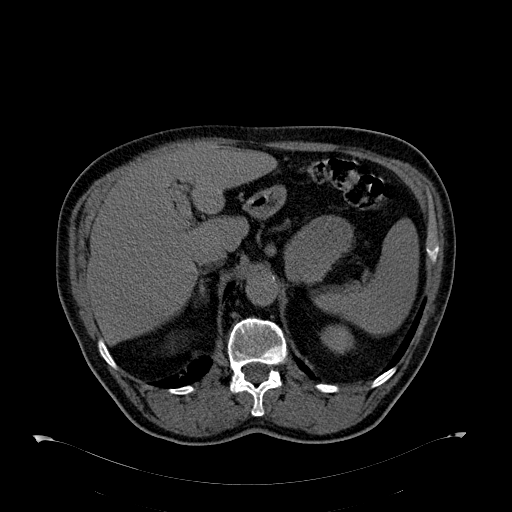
Picture 1: Axial slice of a contrast-enhanced CT (delayed phase), soft-tissue window (W 450, L 110), mean of 3 thin slices.
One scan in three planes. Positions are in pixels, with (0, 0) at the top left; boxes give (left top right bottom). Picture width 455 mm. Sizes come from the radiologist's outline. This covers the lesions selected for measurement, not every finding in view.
Selected for measurement:
- Retroperitoneal lymph node: 1.4 cm in short axis, averaging 20 HU; box (262 241 276 257)
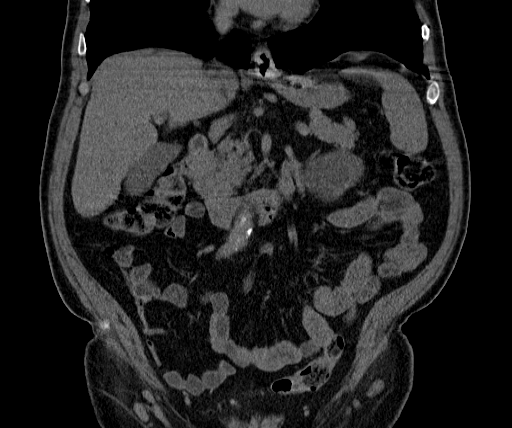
Picture 2: Coronal reformat of a delayed-phase CT, soft-tissue window (W 450, L 110).
- Retroperitoneal lymph node: 1.5 × 0.8 cm, averaging 40 HU; box (262 92 276 101)
- Outer part of the tumor in the left kidney: 5.3 × 4.5 cm; box (303 149 362 199)
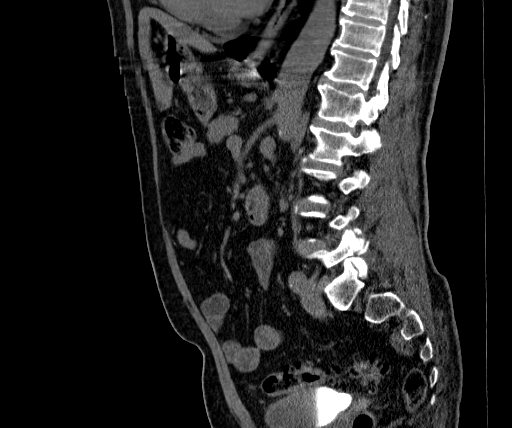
Picture 3: Delayed-phase CT, sagittal reformat, soft-tissue window (W 450, L 110).
- Retroperitoneal lymph node: 0.8 cm in short axis, mean 30 HU; box (241 92 257 101)
Whole retroperitoneal lymph node: 1.6 × 1.4 cm across and 0.9 cm from top to bottom; volume about 0.9 mL.